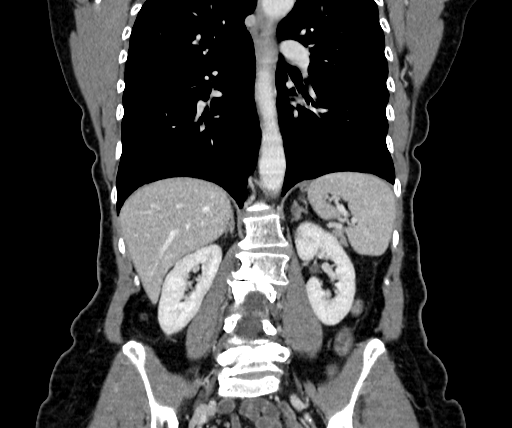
Coronal reformat of a contrast-enhanced CT (venous phase), soft-tissue window.
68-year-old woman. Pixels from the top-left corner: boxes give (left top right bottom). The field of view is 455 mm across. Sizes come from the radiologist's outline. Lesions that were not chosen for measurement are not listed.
| Finding | Details | Position |
|---|---|---|
| Edge of the whole right adrenal gland | 0.8 cm in long axis | box (224 226 231 232) |
| Left adrenal lesion | 1.8 × 1.4 cm | box (289 202 308 219) |